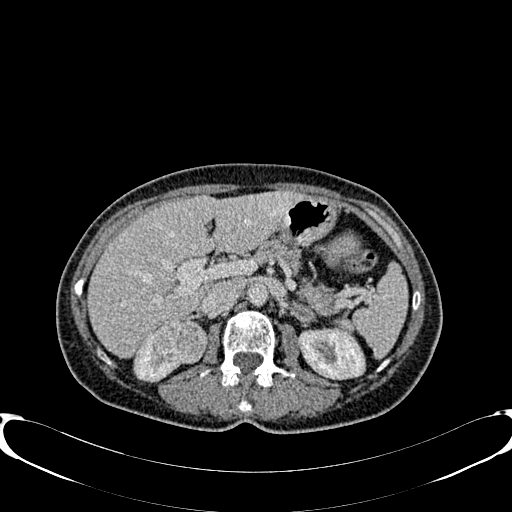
Picture 1: Contrast-enhanced CT (venous phase), axial slice, soft-tissue window.
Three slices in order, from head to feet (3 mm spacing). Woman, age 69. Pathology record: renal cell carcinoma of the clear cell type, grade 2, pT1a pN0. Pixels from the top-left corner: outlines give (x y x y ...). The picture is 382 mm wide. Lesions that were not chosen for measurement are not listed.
FINDINGS: A mass in the right kidney is seen (4.0 × 3.3 cm); outline (180 320 190 320 199 325 206 336 205 348 201 357 190 363 160 357 154 346 154 336 159 328).
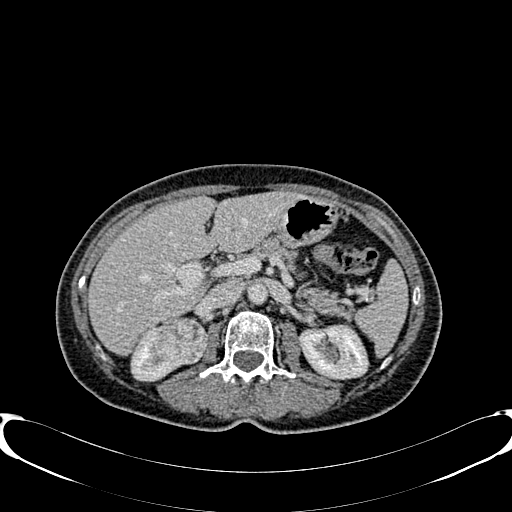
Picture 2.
FINDINGS: A mass in the right kidney is seen (4.1 cm in long axis); outline (173 319 192 319 205 332 204 350 197 361 191 363 181 363 163 358 154 349 153 340 156 330).
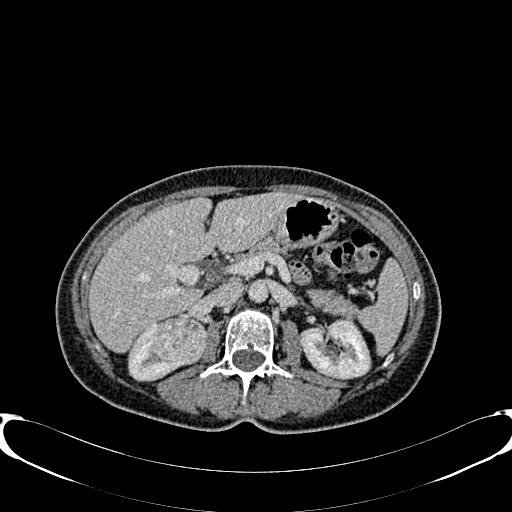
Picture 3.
FINDINGS: Mass in the right kidney: 4.1 × 3.6 cm; outline (174 317 186 317 198 321 205 332 206 339 200 357 191 363 183 363 157 355 153 348 153 338 160 323).